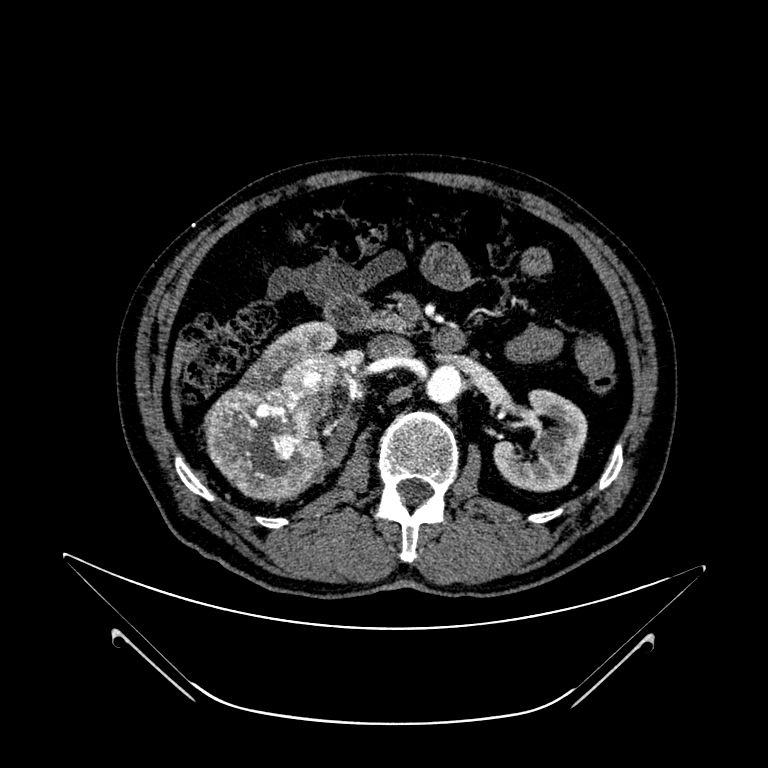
Picture 1: Axial slice of an arterial-phase CT, soft-tissue window (W 300, L 70).
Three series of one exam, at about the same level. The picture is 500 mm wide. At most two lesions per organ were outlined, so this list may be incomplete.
- Outlined region in the right kidney: 109 mm in long axis, about 85 HU
- Mass in the left kidney: 26 × 20 mm, about 35 HU
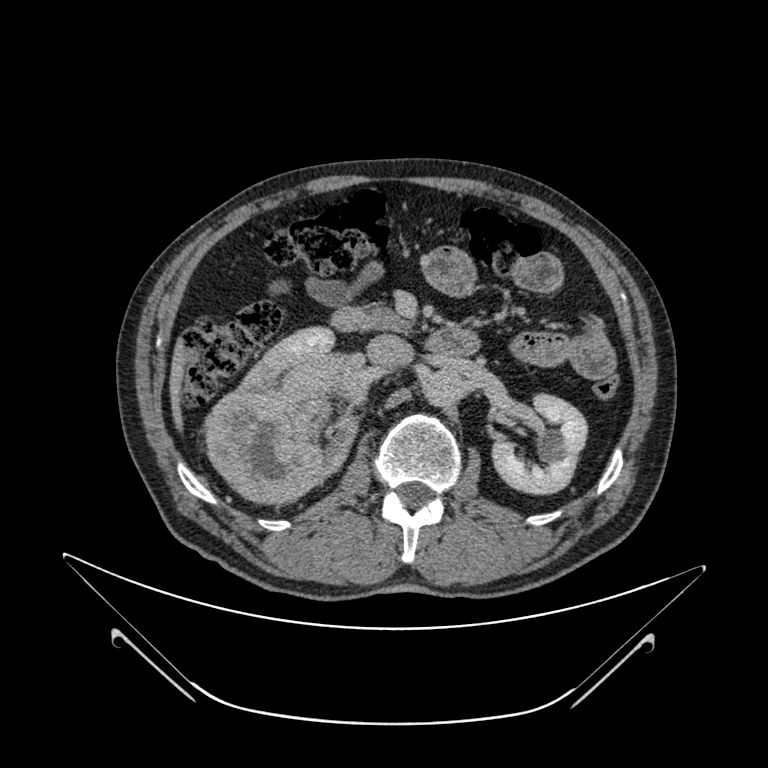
Picture 2: Axial slice of a contrast-enhanced CT (venous phase), soft-tissue window (W 400, L 50).
- Outlined region in the right kidney: 112 × 88 mm, averaging 70 HU
- Lesion in the left kidney: 24 × 20 mm, averaging 30 HU
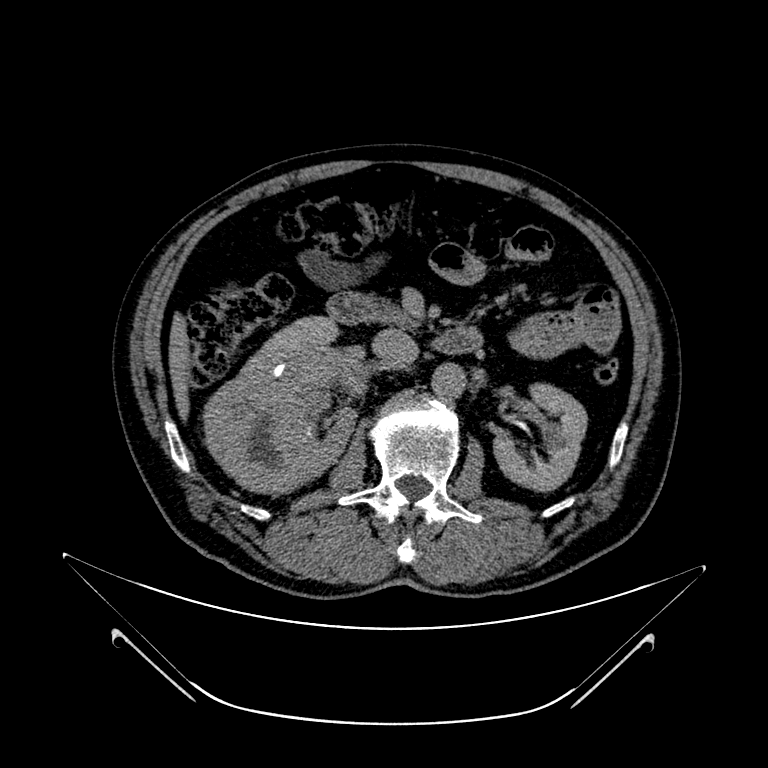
Picture 3: Axial slice of a contrast-enhanced CT (delayed phase), soft-tissue window (W 300, L 70), mean of 3 thin slices.
- Outlined region in the right kidney: 106 × 87 mm, about 55 HU
- Lesion in the left kidney: 22 × 20 mm, mean 45 HU
Mean attenuation of the outlined region in the right kidney: 85 HU on picture 1 (arterial phase), 70 HU on picture 2 (venous phase) and 55 HU on picture 3 (delayed phase).